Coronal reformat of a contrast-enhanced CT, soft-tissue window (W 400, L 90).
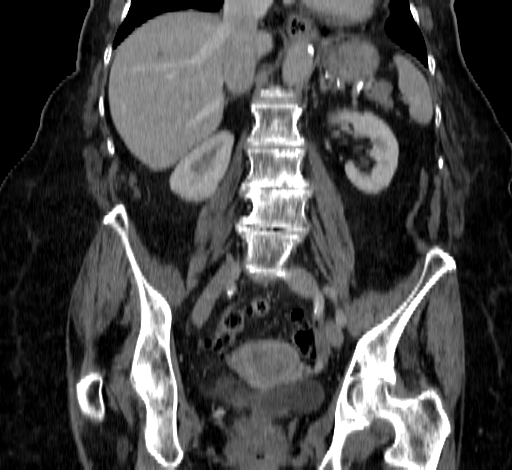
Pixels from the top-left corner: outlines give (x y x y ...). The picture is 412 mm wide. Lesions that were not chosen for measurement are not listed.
FINDINGS:
1. The uterus with the tumor inside it (part 1 of 2) is seen (2.2 cm in long axis); outline (248 415 264 415 271 418 272 427 260 427 253 424).
2. The picture shows the uterus with the tumor inside it (part 2 of 2), 6.2 × 4.2 cm, about 65 HU; outline (251 339 278 339 295 347 302 366 296 370 299 375 294 383 280 383 270 390 262 391 252 386 226 362 237 347).
IMPRESSION: The tumor in the uterus proved to be endometrioid endometrial carcinoma.